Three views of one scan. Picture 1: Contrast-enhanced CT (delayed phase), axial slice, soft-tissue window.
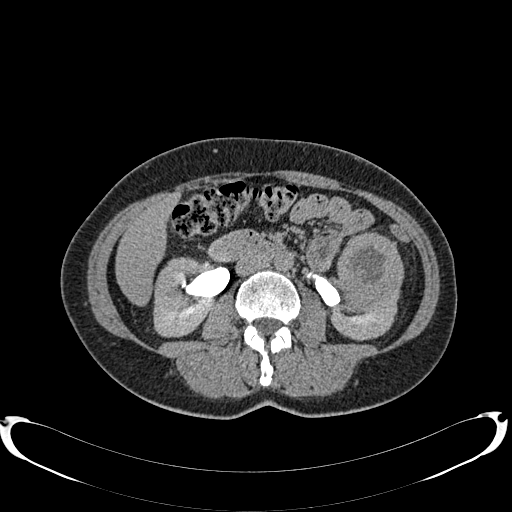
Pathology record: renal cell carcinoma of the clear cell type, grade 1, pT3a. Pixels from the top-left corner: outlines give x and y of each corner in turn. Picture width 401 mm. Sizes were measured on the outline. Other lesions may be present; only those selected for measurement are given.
[{"finding": "mass in the left kidney", "details": "6.3 × 5.4 cm", "outline": "<outline>361 232 375 232 389 238 404 264 402 283 386 303 371 310 360 310 352 307 345 301 338 285 336 263 339 254 350 238</outline>"}]
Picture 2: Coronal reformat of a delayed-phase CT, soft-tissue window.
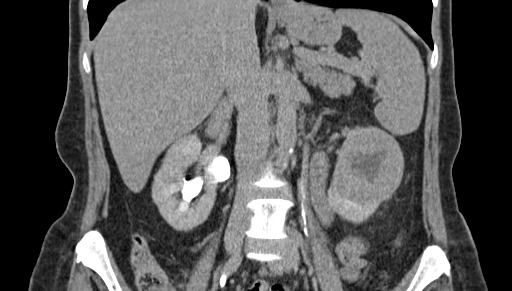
[{"finding": "mass in the left kidney", "details": "6.3 cm in long axis", "outline": "<outline>364 129 380 129 397 140 404 158 402 175 393 193 385 199 365 202 345 199 335 187 332 175 343 143</outline>"}]
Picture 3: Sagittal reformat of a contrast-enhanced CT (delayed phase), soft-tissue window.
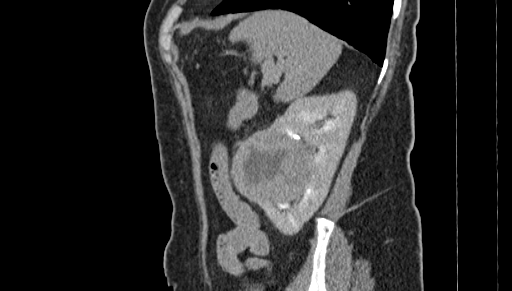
[{"finding": "mass in the left kidney", "details": "6.3 × 5.8 cm", "outline": "<outline>266 129 275 129 303 143 310 160 302 190 296 199 261 202 247 197 237 188 232 175 232 158 248 137</outline>"}]
Over the whole scan the mass in the left kidney measures 6.3 × 5.4 cm across and 5.8 cm from top to bottom, about 99 mL.